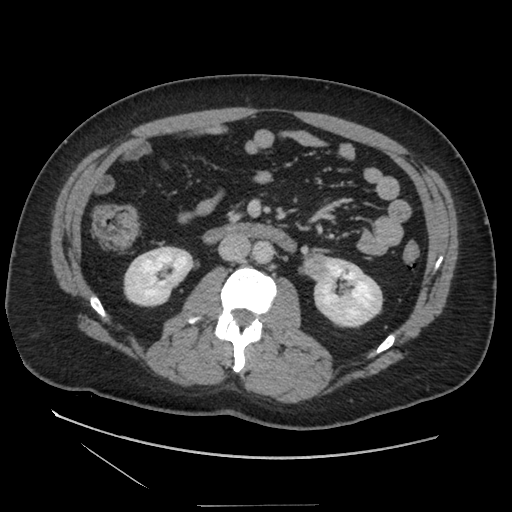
Picture 1: Contrast-enhanced CT, axial slice, soft-tissue window (W 400, L 40).
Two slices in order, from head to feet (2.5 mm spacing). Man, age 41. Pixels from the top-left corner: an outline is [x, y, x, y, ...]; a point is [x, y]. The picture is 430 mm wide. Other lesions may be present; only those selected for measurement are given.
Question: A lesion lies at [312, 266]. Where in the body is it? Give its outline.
Answer: Left renal mass, 2.3 × 1.9 cm; outline [310, 254, 320, 254, 325, 260, 326, 272, 325, 276, 320, 279, 312, 278, 304, 268, 304, 260].
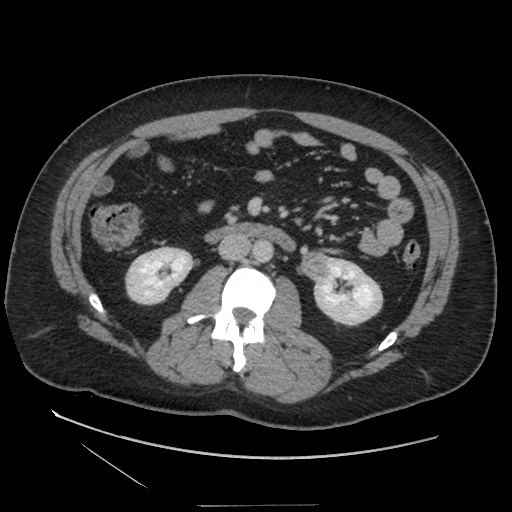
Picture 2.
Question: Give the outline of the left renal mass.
Answer: Outline [317, 252, 325, 256, 328, 264, 328, 270, 324, 277, 320, 279, 311, 278, 305, 274, 301, 267, 301, 260, 303, 256, 308, 253], 2.5 × 2.3 cm.
Tissue diagnosis of the left renal mass: clear cell renal cell carcinoma.